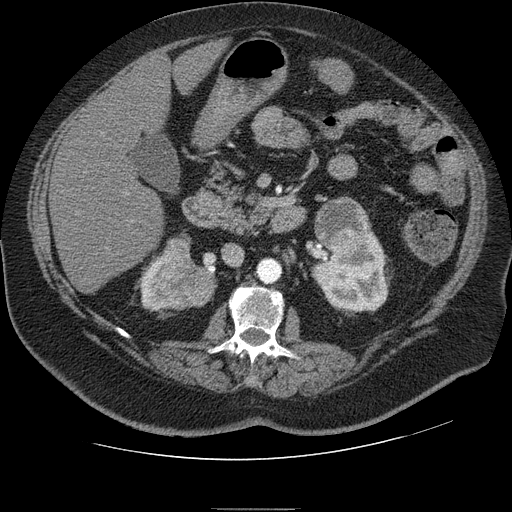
Picture 1: Axial slice of a contrast-enhanced CT, soft-tissue window.
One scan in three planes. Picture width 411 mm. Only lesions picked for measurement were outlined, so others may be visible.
A tumor in the right kidney is seen (58 × 47 mm).
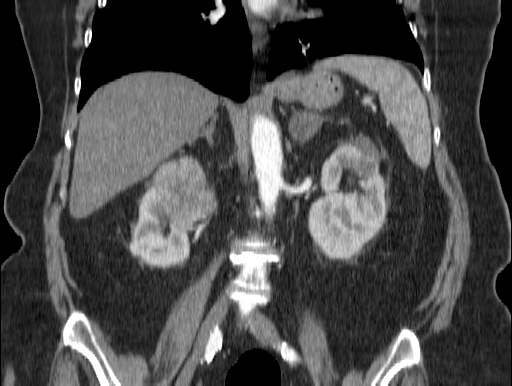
Picture 2: Contrast-enhanced CT, coronal reformat, soft-tissue window.
The picture shows a tumor in the right kidney (part 1 of 2), 42 × 20 mm. Tumor in the right kidney (part 2 of 2): 56 × 41 mm. Mass in the left adrenal gland: 35 mm in long axis. Outer part of the left renal mass: 32 × 25 mm.
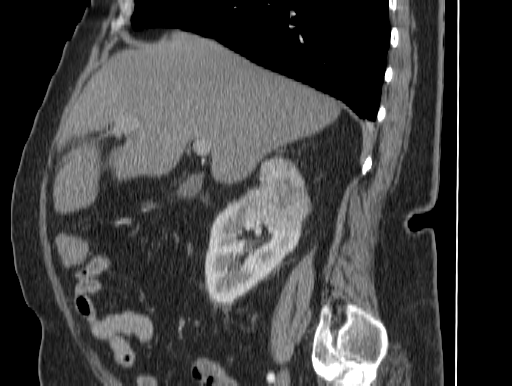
Picture 3: Contrast-enhanced CT, sagittal reformat, soft-tissue window.
The picture shows a tumor in the right kidney (part 1 of 2), 62 × 39 mm. A tumor in the right kidney (part 2 of 2) is seen (36 mm in long axis).
In three dimensions the tumor in the right kidney is 63 × 47 × 62 mm (long axis, short axis, height), with a volume near 63 mL.
Tissue diagnosis of the tumor in the right kidney: clear cell RCC.